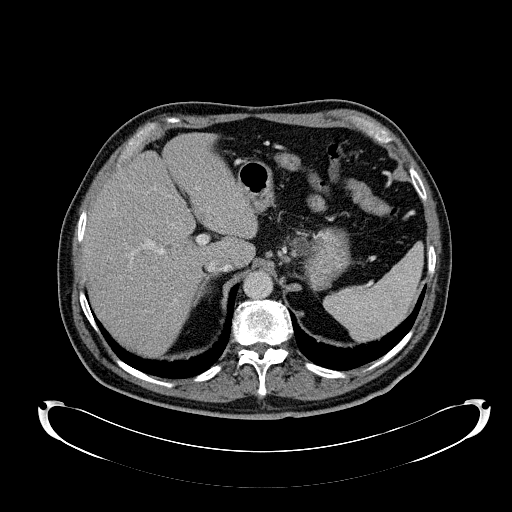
Picture 1: Axial slice of a CT, soft-tissue window (W 350, L 50).
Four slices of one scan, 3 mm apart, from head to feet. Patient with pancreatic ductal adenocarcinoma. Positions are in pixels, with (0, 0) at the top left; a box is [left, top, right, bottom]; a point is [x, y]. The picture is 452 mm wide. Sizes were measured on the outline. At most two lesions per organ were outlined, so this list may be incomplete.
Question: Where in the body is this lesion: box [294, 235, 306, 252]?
Answer: Edge of the tumor in the body of the pancreas, 1.6 × 1.0 cm.
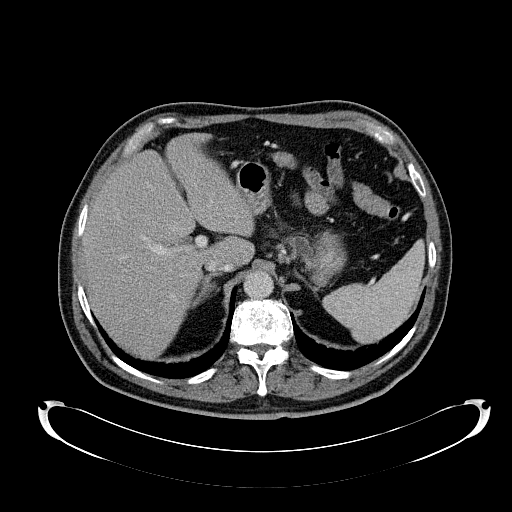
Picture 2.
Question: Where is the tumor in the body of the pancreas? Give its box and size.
Answer: Box [294, 235, 317, 257], 2.3 cm in long axis, about 0 HU.
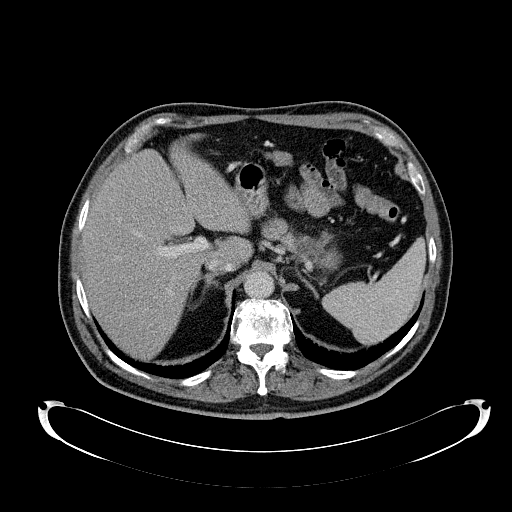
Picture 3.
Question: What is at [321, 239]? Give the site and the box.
Answer: Tumor in the body of the pancreas, 3.3 × 2.5 cm, mean 20 HU; box [294, 232, 330, 262].
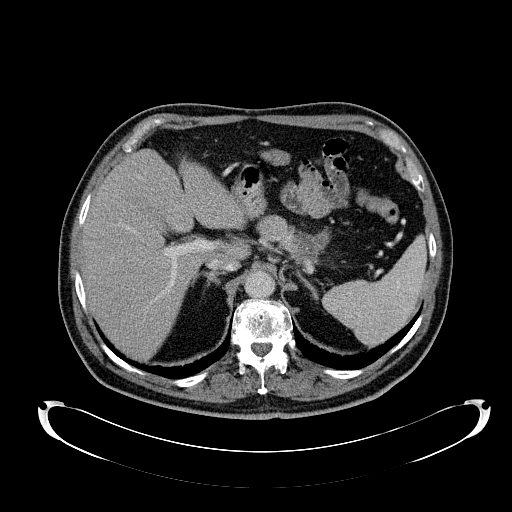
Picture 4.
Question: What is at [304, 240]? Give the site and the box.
Answer: Tumor in the body of the pancreas, 4.1 × 2.8 cm, averaging 35 HU; box [290, 227, 331, 259].